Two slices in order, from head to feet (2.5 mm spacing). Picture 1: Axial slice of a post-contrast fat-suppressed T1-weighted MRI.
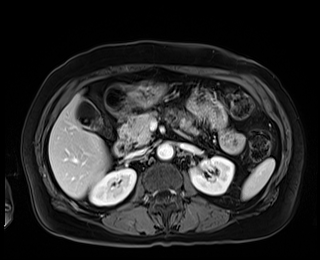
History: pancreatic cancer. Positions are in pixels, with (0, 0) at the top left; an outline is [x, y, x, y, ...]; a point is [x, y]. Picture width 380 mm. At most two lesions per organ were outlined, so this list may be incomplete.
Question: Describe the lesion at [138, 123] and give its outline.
Answer: Pancreatic mass, 30 mm in long axis; outline [141, 116, 147, 116, 149, 120, 148, 131, 140, 130, 137, 132, 136, 135, 133, 136, 131, 134, 131, 129, 134, 126, 136, 118].
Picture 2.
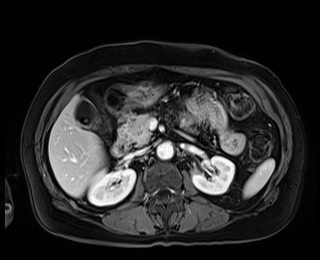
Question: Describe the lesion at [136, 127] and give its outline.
Answer: Pancreatic mass, 30 × 16 mm; outline [144, 115, 148, 116, 149, 117, 146, 123, 146, 128, 137, 131, 136, 135, 135, 136, 131, 135, 131, 133, 131, 129, 133, 126, 136, 119].